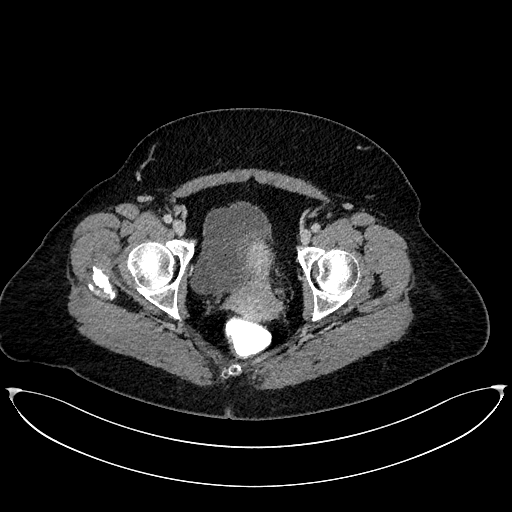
Picture 1: Axial slice of a contrast-enhanced CT (venous phase), soft-tissue window (W 350, L 50).
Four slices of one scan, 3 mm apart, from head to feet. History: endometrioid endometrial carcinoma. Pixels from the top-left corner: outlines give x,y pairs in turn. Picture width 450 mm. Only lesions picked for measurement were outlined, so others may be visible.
[{"finding": "uterus", "details": "7.0 × 5.1 cm, about 80 HU", "outline": "(255,242,264,242,272,249,268,279,273,295,282,306,276,318,261,321,224,306,228,297,244,279,246,250)"}]
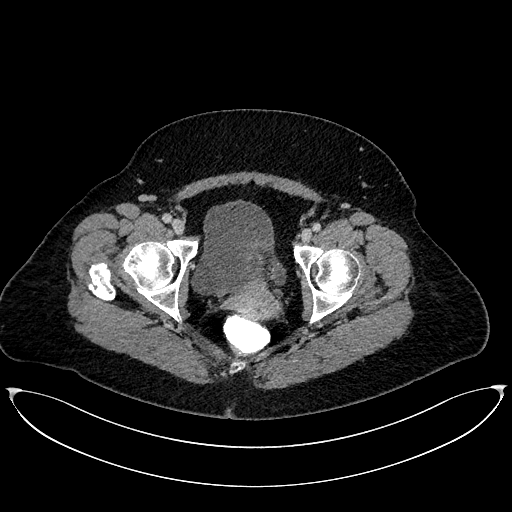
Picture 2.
[{"finding": "outer part of the uterus", "details": "5.9 cm in long axis", "outline": "(257,253,265,263,267,285,279,302,283,313,268,319,251,318,220,306,221,302,252,281)"}]
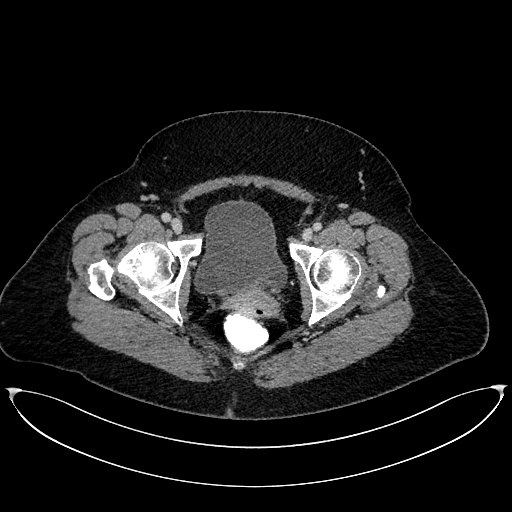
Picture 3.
[{"finding": "outer part of the uterus", "details": "5.4 cm in long axis", "outline": "(256,284,274,298,280,307,280,314,276,317,265,317,220,306,238,290)"}]
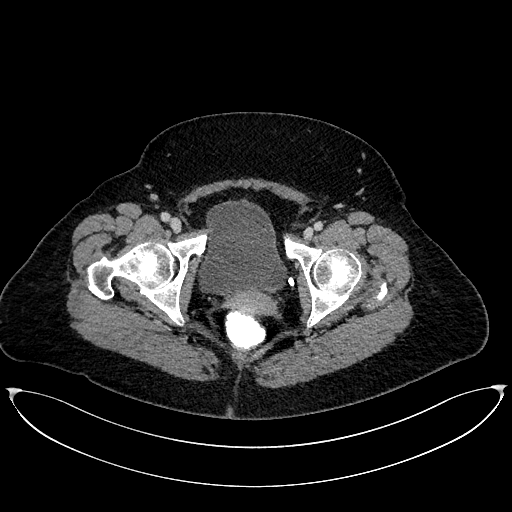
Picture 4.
[{"finding": "outer part of the uterus", "details": "4.9 cm in long axis", "outline": "(252,288,274,299,277,303,278,312,272,315,261,315,229,308,223,304,230,297)"}]